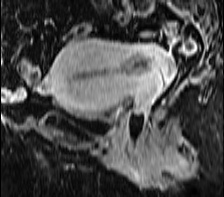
Sagittal reformat of a post-contrast fat-suppressed T1-weighted MRI.
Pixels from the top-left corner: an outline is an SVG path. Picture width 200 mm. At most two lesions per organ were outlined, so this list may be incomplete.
- Uterus with the tumor inside it: 11.3 × 6.6 cm; outline M79 38L117 40L122 45H157L172 56L175 72L173 80L147 109H134L136 106L134 99L127 97L103 111H66L54 97L49 75L58 51L70 40Z